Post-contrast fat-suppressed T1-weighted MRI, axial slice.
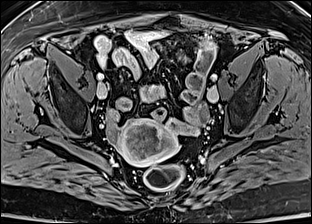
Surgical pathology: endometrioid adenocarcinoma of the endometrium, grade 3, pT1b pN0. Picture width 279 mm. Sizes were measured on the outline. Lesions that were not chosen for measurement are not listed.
The picture shows the tumor-bearing uterus, 56 × 42 mm.